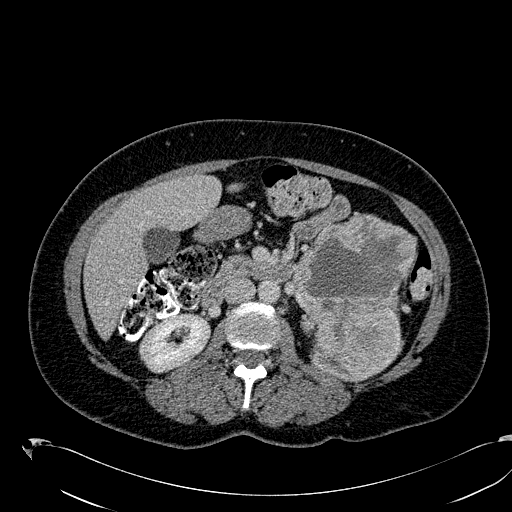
Picture 1: Axial slice of a CT, soft-tissue window (W 360, L 60).
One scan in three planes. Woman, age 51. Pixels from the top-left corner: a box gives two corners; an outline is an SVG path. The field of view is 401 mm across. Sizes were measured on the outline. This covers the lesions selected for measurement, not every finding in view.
- Left renal mass: 130 mm in long axis; outline M357 214H364L405 229L415 237L412 262L398 287L399 347L396 356L383 369L357 379L318 347L315 335L318 326L296 300L294 277L299 260L324 228Z
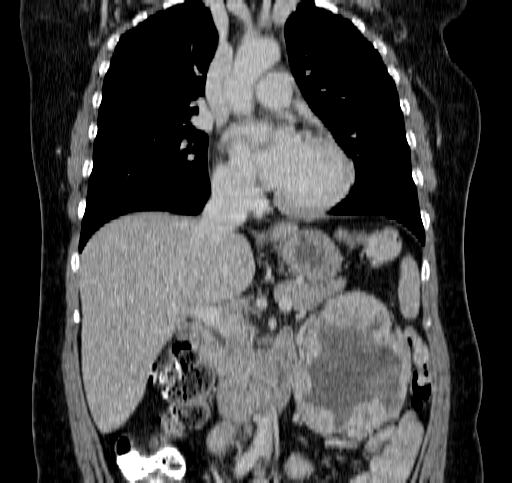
Picture 2: Coronal reformat of a CT, soft-tissue window.
| Finding | Details | Position |
|---|---|---|
| Edge of the tumor thrombus in the left renal vein | 10 × 5 mm | box x1=265 y1=341 x2=277 y2=347 |
| Left renal mass | 117 mm in long axis | outline M348 291L367 292L387 307L389 331L407 346L410 361L406 393L397 416L363 436H349L343 432H315L308 427L307 418L295 397V377L306 359L302 343L308 330L330 299Z |
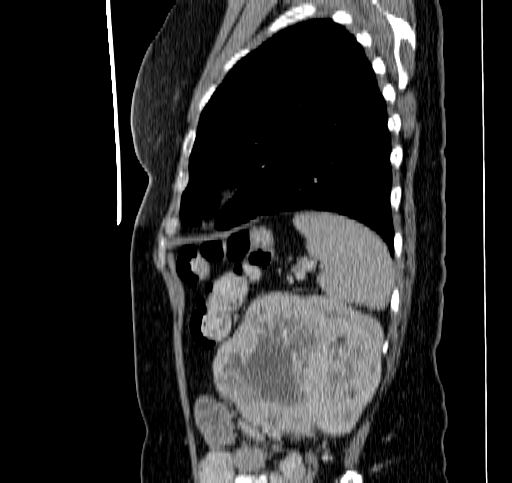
Picture 3: Sagittal reformat of a CT, soft-tissue window.
- Left renal mass: 135 mm in long axis; outline M269 291H288L306 299L327 303L352 315L381 342L378 382L374 393L361 410L352 415L343 428H331L322 424L320 418L316 417L308 432L296 436L287 433L282 436H271L263 432L261 426L251 418L243 416L234 402L218 389L213 373L219 346L243 325L246 311L257 296Z
In three dimensions the left renal mass is 134 × 88 mm across and 114 mm from top to bottom, with a volume near 620 mL. Its size fits the recorded stage, pT2b.
Pathology of the left renal mass: clear cell renal cell carcinoma.